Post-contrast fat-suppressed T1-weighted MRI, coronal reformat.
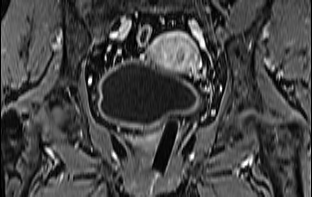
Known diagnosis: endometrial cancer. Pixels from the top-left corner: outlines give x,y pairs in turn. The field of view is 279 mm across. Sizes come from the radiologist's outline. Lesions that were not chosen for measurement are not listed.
The picture shows the tumor-bearing uterus, 4.2 × 3.7 cm; outline (177,31,186,36,193,47,193,57,196,59,194,66,185,71,165,71,155,56,150,51,161,38,173,36).